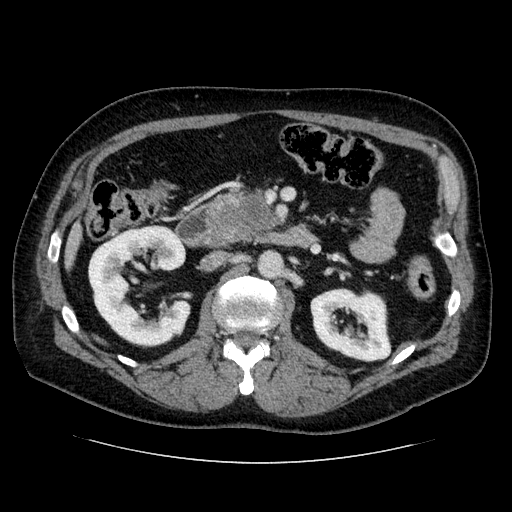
Picture 1: Axial slice of a contrast-enhanced CT (venous phase), soft-tissue window (W 350, L 50).
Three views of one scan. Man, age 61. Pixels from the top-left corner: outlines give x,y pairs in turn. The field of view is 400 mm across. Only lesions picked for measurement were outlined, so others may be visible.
- Tumor in the head of the pancreas: 5.3 cm in long axis, averaging 55 HU; outline (254,195,265,201,275,220,274,227,239,240,224,240,214,237,210,231,208,214,222,201)
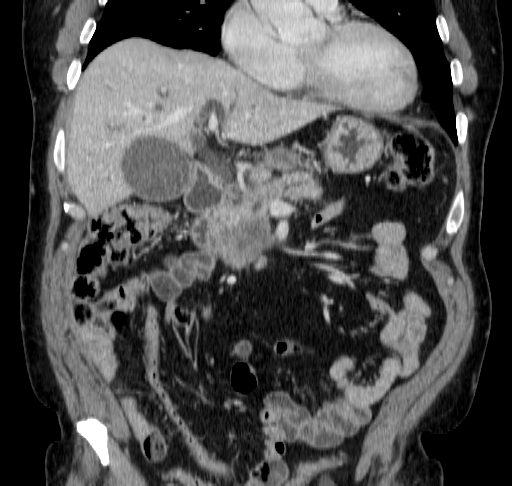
Picture 2: Coronal reformat of a venous-phase CT, soft-tissue window (W 350, L 50).
- Tumor in the head of the pancreas: 5.0 cm in long axis, mean 50 HU; outline (246,215,261,215,269,220,272,242,259,255,247,255,239,250,229,250,213,239,209,233,225,225,235,224,239,218)
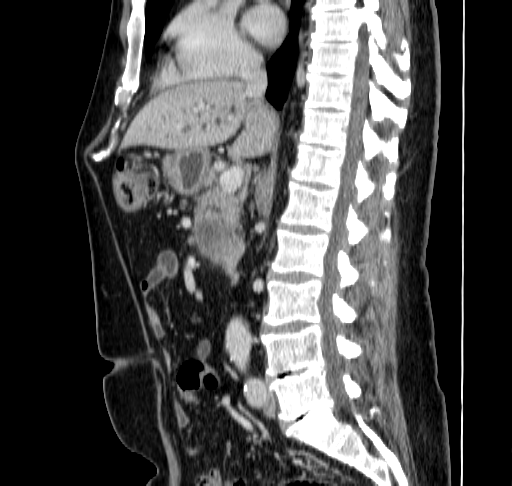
Picture 3: Sagittal reformat of a contrast-enhanced CT (venous phase), soft-tissue window (W 350, L 50).
- Tumor in the head of the pancreas: 3.8 × 3.2 cm, averaging 45 HU; outline (197,210,208,210,216,217,228,218,232,223,235,234,215,255,201,255,198,250,193,230,194,214)
Whole tumor in the head of the pancreas: 5.3 × 3.5 cm across and 3.6 cm from top to bottom; volume about 24 mL.
Tissue diagnosis of the tumor in the head of the pancreas: ductal adenocarcinoma of the pancreas.